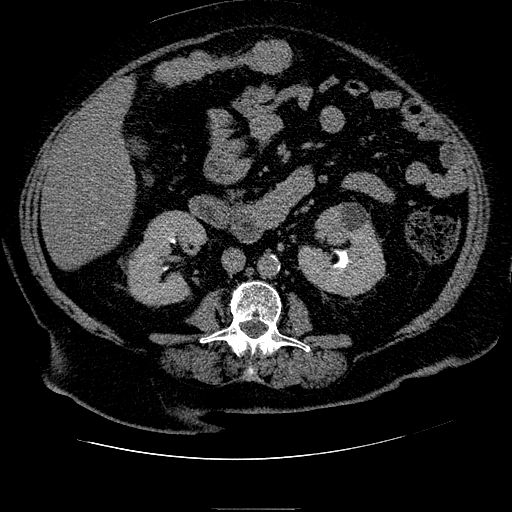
TECHNIQUE: Delayed-phase CT, axial slice, soft-tissue window (W 300, L 70).
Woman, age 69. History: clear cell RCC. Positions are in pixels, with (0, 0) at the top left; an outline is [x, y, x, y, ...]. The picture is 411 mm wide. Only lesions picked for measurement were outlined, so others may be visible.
FINDINGS: The edge of the tumor in the right kidney is seen (24 mm in long axis); outline [177, 271, 190, 286, 190, 294, 185, 296, 178, 293, 168, 281, 167, 277, 169, 272].